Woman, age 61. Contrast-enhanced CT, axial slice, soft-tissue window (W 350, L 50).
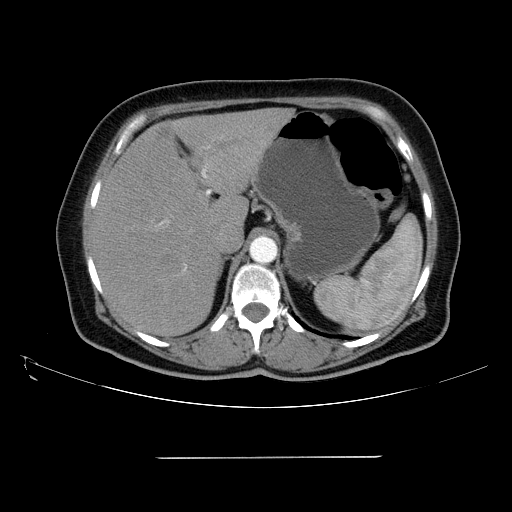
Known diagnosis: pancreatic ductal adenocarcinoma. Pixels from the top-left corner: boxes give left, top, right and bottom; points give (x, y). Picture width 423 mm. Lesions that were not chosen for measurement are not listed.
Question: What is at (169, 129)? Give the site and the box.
Answer: Hepatic lesion, 18 × 16 mm, about 55 HU; <box>153 121 172 142</box>.